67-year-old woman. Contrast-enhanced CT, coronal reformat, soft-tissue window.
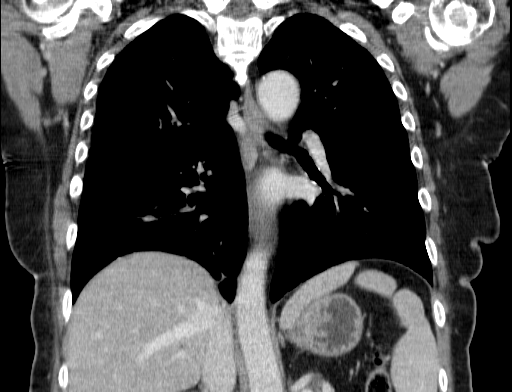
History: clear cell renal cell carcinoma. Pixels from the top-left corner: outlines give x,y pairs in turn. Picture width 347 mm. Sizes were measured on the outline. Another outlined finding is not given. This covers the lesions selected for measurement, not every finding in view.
Measured lesion:
- Mediastinal lymph node: 2.2 × 1.0 cm; outline (241,139,246,139,252,141,255,146,256,160,254,167,250,170,247,170,243,163,243,157,240,148,240,140)